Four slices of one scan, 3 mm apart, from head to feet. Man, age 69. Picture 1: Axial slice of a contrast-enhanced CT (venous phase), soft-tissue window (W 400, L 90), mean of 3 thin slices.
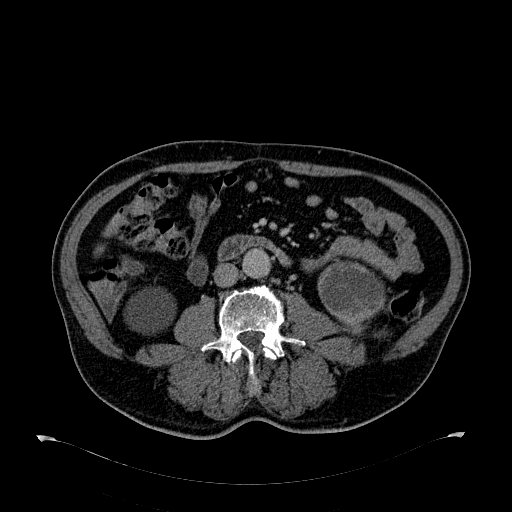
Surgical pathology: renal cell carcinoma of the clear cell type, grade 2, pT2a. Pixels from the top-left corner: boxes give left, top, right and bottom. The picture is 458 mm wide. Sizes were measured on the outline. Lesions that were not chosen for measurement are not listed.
Mass in the left kidney: 6.5 cm in long axis, averaging 25 HU; <box>317 262 385 330</box>.
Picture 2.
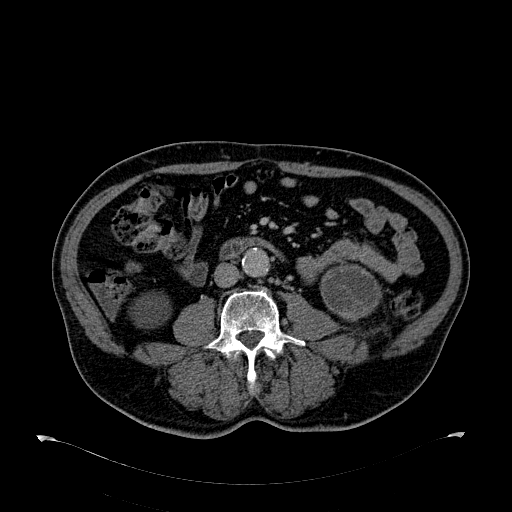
The outer part of the mass in the left kidney is seen (5.6 × 4.9 cm); <box>320 264 379 324</box>.
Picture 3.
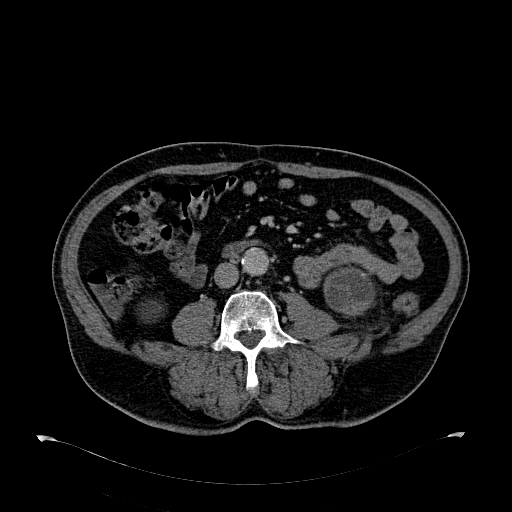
The picture shows the edge of the mass in the left kidney, 4.7 cm in long axis; <box>323 267 374 318</box>.
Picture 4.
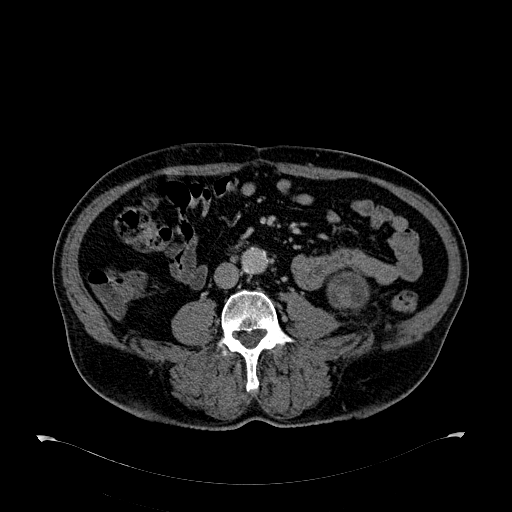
The outer part of the mass in the left kidney is seen (3.9 cm in long axis); <box>326 271 368 312</box>.